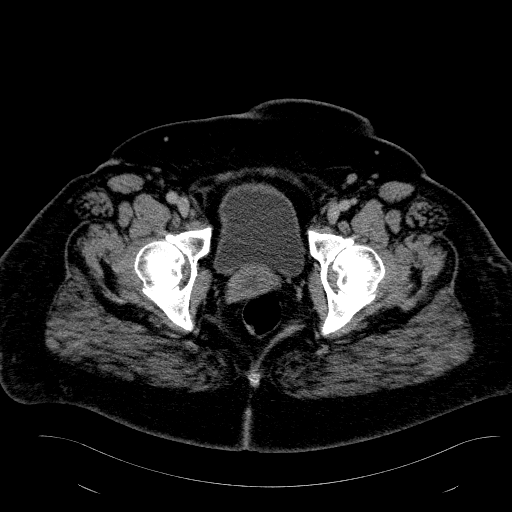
Picture 1: Axial slice of a CT, soft-tissue window (W 300, L 70).
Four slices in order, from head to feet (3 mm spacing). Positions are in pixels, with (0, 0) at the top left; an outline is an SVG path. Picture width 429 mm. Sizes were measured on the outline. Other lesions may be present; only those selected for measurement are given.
- Region outlined for the tumor in the uterus: 21 × 16 mm, about 30 HU; outline M250 273H257L263 279L262 285L253 291L243 290L240 286L241 277Z
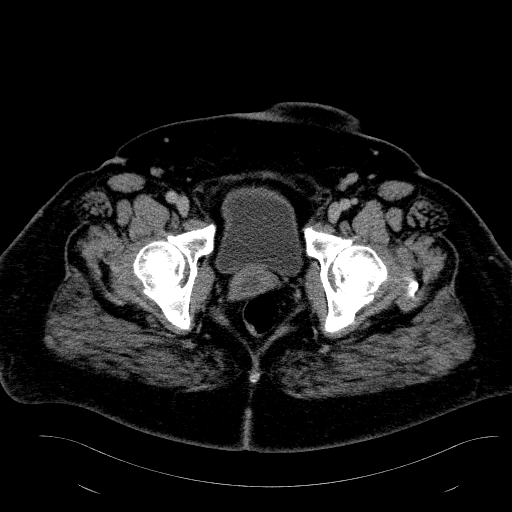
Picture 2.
- Region outlined for the tumor in the uterus: 25 × 16 mm, about 30 HU; outline M257 273L262 275L265 279L264 287L253 293H242L237 288L238 279L248 274Z
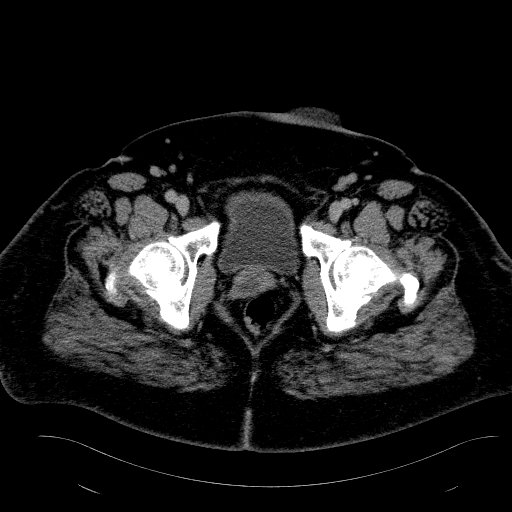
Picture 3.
- Region outlined for the tumor in the uterus: 28 × 14 mm, mean 30 HU; outline M251 274L260 275L266 281L264 287L247 293L240 294L237 293L235 290V286L240 279Z
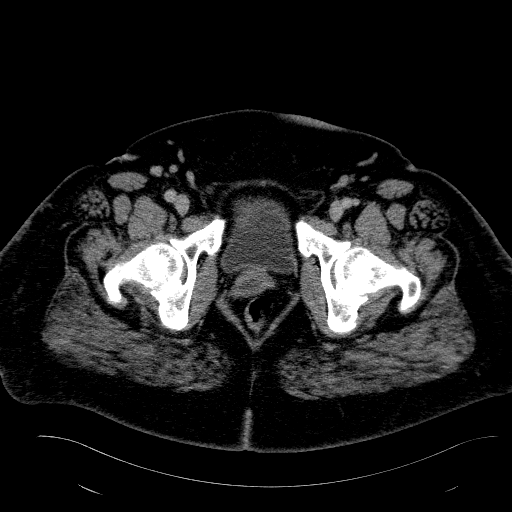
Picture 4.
- Region outlined for the tumor in the uterus: 24 × 14 mm, mean 25 HU; outline M253 275L263 277L264 285L259 290L249 293H240L238 291V285L246 278Z
The tumor in the uterus proved to be endometrioid endometrial carcinoma.